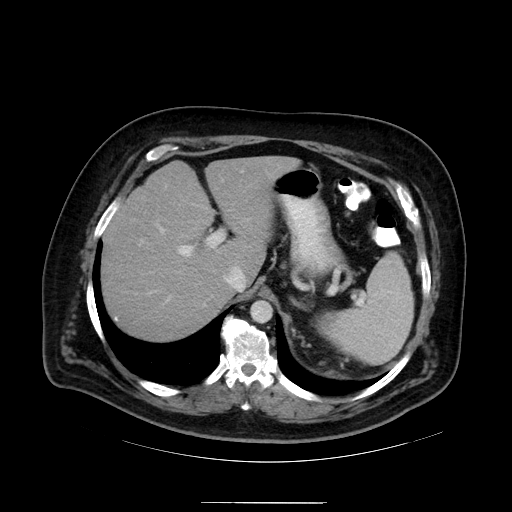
TECHNIQUE: Axial slice of a contrast-enhanced CT, soft-tissue window (W 350, L 50).
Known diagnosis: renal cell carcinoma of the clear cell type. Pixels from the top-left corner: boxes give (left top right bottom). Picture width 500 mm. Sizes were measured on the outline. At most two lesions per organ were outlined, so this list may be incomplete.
FINDINGS: The picture shows the edge of the left renal mass, 24 × 13 mm; box (311 309 330 327).